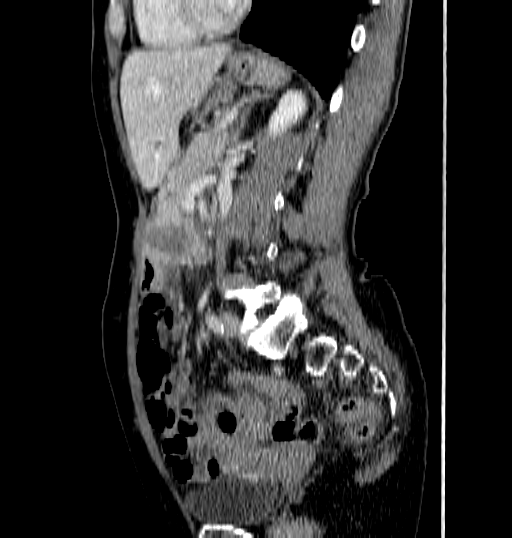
TECHNIQUE: Contrast-enhanced CT, sagittal reformat, soft-tissue window.
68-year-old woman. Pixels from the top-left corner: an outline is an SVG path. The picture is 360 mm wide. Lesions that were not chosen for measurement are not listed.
FINDINGS: Pancreatic mass: 55 × 42 mm; outline M162 188L180 189L182 194L180 207L185 215L191 219L195 229L202 232L203 241L199 250L178 264H171L150 254L144 246L145 228L157 225L166 211L159 190Z.
IMPRESSION: Pathology of the pancreatic mass: pancreatic ductal adenocarcinoma.